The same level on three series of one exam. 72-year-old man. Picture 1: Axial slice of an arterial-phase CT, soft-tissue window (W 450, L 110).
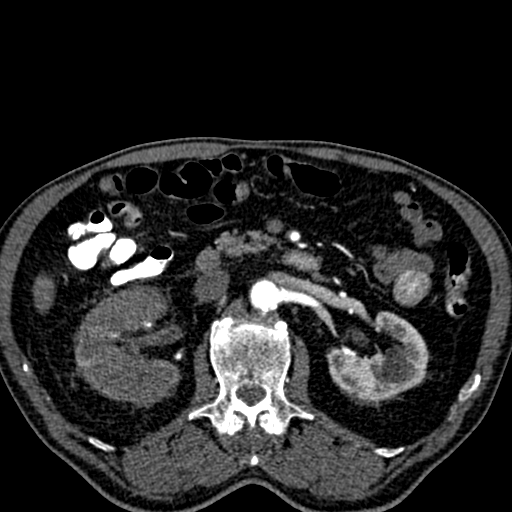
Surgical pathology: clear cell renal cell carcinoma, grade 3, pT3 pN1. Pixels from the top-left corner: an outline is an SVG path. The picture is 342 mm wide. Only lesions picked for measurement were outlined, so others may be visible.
Outlined region in the right kidney: 81 × 75 mm, averaging 55 HU; outline M150 286L160 289L167 295L168 310L156 324L125 336L122 347L133 355L173 365L178 372V384L168 396L150 402L132 403L110 398L90 386L82 375L76 357L77 331L86 313L101 299L133 287Z.
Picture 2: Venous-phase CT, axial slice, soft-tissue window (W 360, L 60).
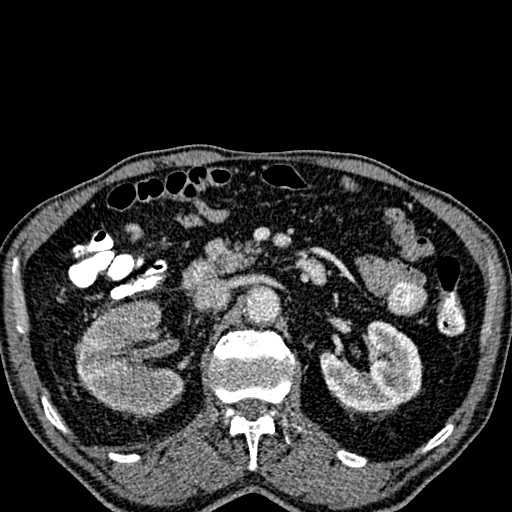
Outlined region in the right kidney: 77 mm in long axis, averaging 85 HU; outline M147 301L158 307L159 317L154 327L159 331L158 337L143 338L119 349L122 356L132 362L168 370L181 379L182 388L179 397L162 410L138 412L107 405L87 390L80 378L76 350L81 335L96 318L122 304Z.
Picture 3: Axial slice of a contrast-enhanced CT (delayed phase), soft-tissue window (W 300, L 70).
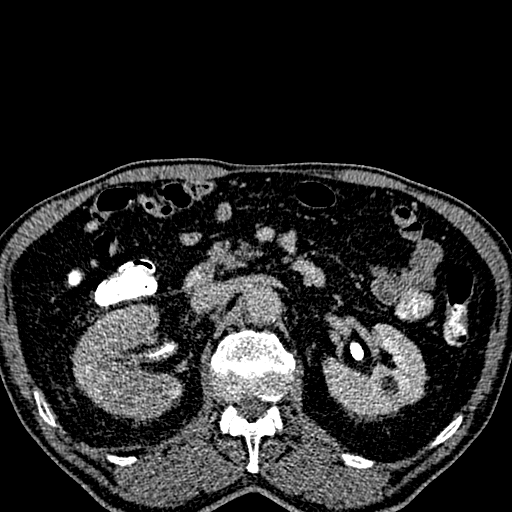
Outlined region in the right kidney: 78 × 74 mm, mean 80 HU; outline M138 304L151 306L158 309L161 316V320L155 329L156 339L151 343L141 344L132 349L127 355L126 362L130 367L144 370L149 374L175 377L180 385V397L176 405L159 415L141 418L118 417L96 406L80 388L74 370L75 351L85 331L92 323L106 313Z.
Mean attenuation of the outlined region in the right kidney: 55 HU on picture 1 (arterial phase), 85 HU on picture 2 (venous phase) and 80 HU on picture 3 (delayed phase).